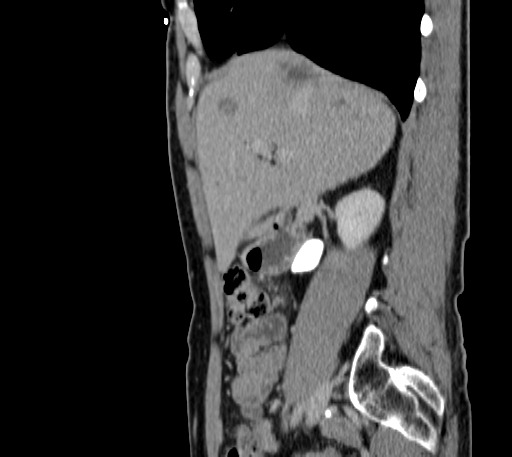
TECHNIQUE: Contrast-enhanced CT, sagittal reformat, soft-tissue window (W 360, L 60).
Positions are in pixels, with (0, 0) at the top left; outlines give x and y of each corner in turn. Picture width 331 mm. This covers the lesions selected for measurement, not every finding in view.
FINDINGS:
1. A mass in the liver (no. 1) is seen (35 × 28 mm, averaging 55 HU); <outline>287 53 297 53 314 63 314 66 323 75 316 77 303 94 287 94 283 86 279 83 277 72 271 64 274 58</outline>.
2. The picture shows the outer part of the mass in the liver (no. 2), 13 × 9 mm; <outline>335 81 346 81 349 84 348 87 352 89 345 94 337 94 332 91 337 87 334 83</outline>.